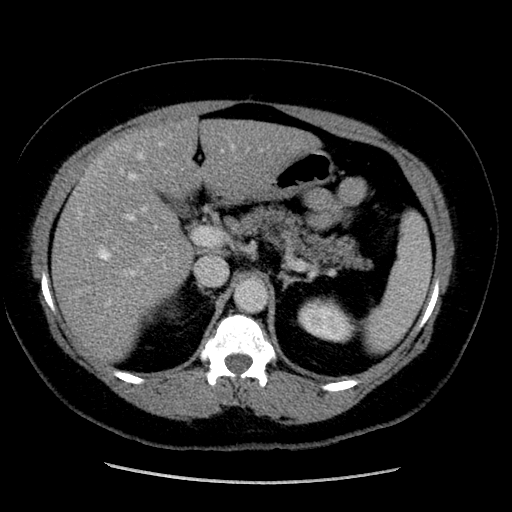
Picture 1: Axial slice of a contrast-enhanced CT, soft-tissue window.
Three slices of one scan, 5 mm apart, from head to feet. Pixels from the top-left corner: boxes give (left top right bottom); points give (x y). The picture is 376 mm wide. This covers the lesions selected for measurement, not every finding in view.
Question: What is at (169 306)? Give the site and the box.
Answer: Outer part of the mass in the right kidney, 1.8 cm in long axis; box (162 296 183 319).
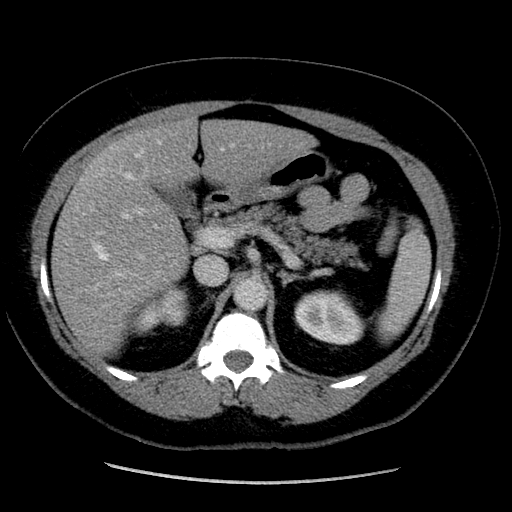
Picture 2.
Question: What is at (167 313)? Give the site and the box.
Answer: Edge of the mass in the right kidney, 2.9 × 2.5 cm; box (156 288 189 327).
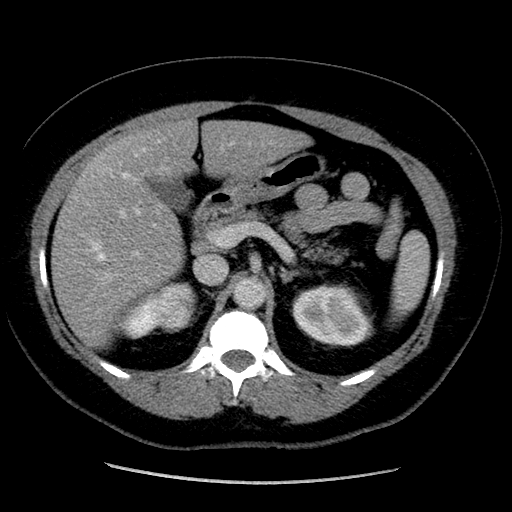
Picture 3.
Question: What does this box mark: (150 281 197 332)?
Answer: Mass in the right kidney, 3.9 × 3.5 cm.